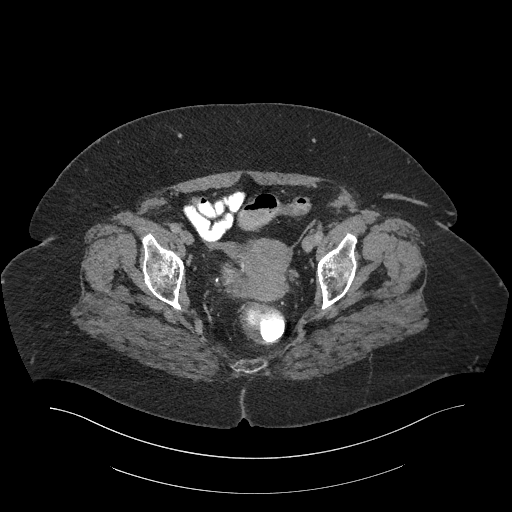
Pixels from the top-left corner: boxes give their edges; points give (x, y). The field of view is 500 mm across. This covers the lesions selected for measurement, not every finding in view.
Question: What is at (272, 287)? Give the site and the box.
Answer: Uterus (wall and tumor together), 6.6 × 5.5 cm, averaging 50 HU; box (left=240, top=238, right=290, bottom=300).
Tissue diagnosis of the tumor in the uterus: endometrial carcinoma, endometrioid type.
Axial slice of a contrast-enhanced CT (venous phase), soft-tissue window (W 400, L 40).